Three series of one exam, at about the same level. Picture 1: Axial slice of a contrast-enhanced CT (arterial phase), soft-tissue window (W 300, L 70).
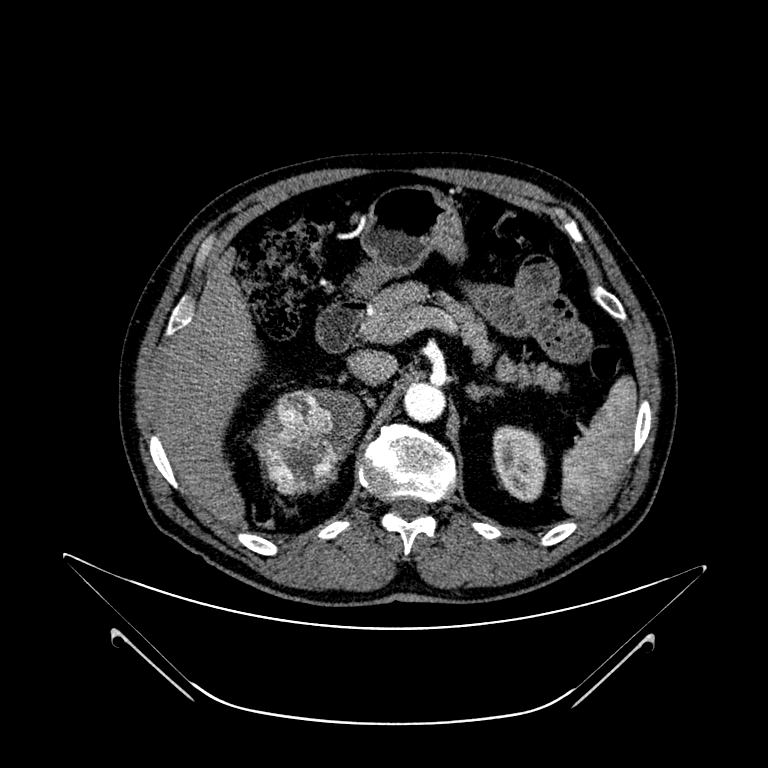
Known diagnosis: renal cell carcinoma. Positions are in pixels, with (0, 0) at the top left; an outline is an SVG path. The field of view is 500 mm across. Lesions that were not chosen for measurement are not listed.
Outlined region in the right kidney: 79 × 62 mm, averaging 70 HU; outline M334 389L353 395L362 408L360 430L332 481L315 492L286 493L278 490L250 445L252 432L265 411L277 399L294 391Z.
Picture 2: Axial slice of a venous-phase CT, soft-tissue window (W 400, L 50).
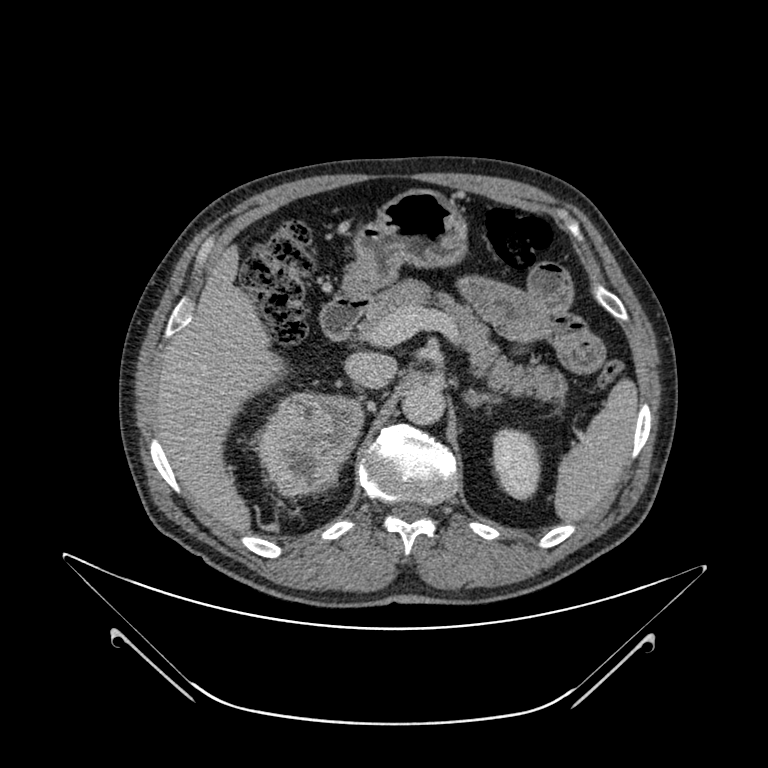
Outlined region in the right kidney: 78 × 60 mm, about 70 HU; outline M302 392L338 394L356 400L361 410V425L334 483L306 496H286L276 491L258 459L256 447L259 435L277 405L289 396Z.
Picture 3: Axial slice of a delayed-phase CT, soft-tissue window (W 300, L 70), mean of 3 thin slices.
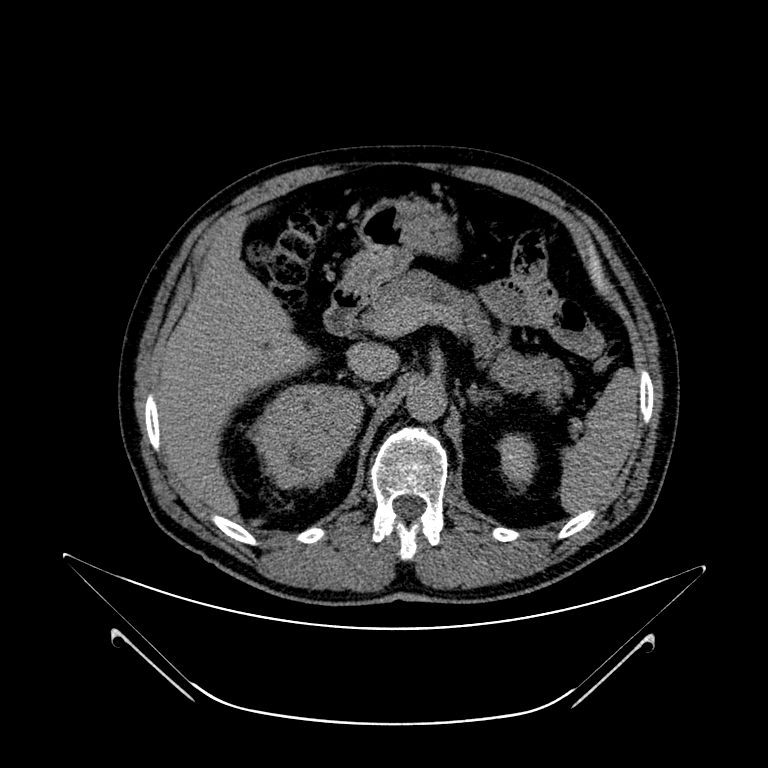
The outlined region in the right kidney is seen (80 mm in long axis, mean 55 HU); outline M294 386H341L353 391L363 408L361 423L332 475L308 488L285 489L276 486L265 473L252 440L251 432L254 423L280 393Z.
The outlined region in the right kidney measures 70 HU on picture 1 (arterial phase), 70 HU on picture 2 (venous phase) and 55 HU on picture 3 (delayed phase).